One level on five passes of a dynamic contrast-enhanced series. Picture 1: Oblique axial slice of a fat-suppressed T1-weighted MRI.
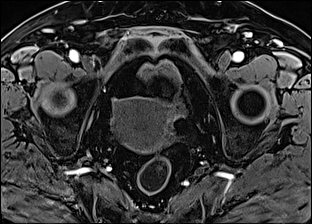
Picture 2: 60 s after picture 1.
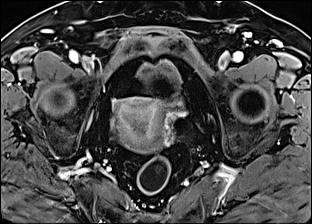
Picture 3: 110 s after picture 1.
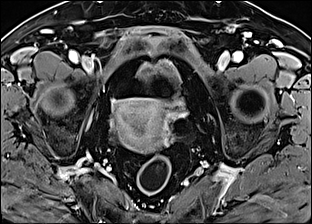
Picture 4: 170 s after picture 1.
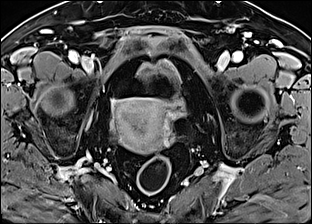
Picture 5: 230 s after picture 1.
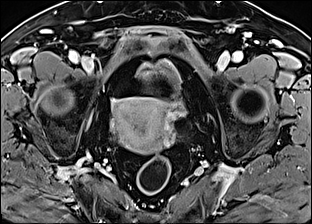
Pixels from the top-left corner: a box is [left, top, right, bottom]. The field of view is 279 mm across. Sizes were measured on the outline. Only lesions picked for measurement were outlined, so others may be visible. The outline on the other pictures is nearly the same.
[{"finding": "tumor in the uterus", "details": "4.2 × 3.7 cm", "box": "[117, 103, 157, 145]"}]
Pathology of the tumor in the uterus: endometrioid endometrial carcinoma.